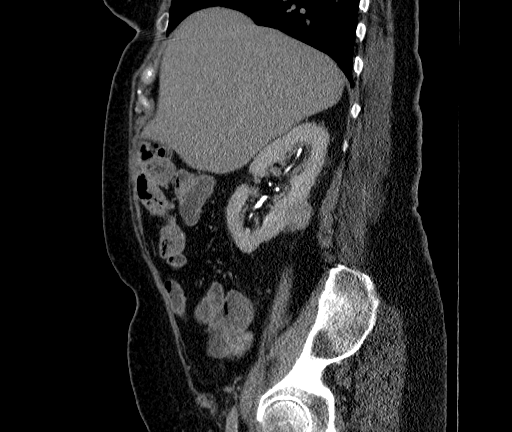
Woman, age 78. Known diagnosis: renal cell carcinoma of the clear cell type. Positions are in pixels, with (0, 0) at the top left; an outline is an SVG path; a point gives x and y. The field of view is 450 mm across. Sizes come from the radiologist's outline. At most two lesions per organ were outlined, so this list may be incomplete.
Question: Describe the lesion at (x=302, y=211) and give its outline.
Answer: Mass in the right kidney, 2.9 × 2.5 cm, mean 80 HU; outline M297 200L309 203L312 211L310 219L304 228L298 229L289 227L284 213L286 207L284 203Z.
Sagittal reformat of a delayed-phase CT, soft-tissue window (W 400, L 90).